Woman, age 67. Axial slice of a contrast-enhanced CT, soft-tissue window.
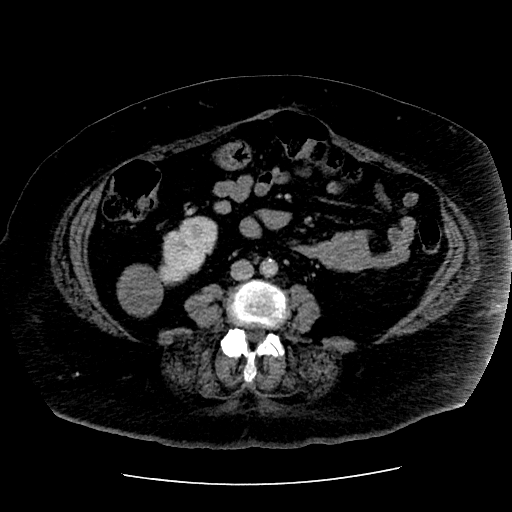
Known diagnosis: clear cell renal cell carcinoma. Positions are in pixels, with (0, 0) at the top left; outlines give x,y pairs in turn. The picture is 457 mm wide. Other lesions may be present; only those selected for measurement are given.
[{"finding": "mass in the right kidney", "details": "4.9 × 4.1 cm", "outline": "(138,263,146,264,154,269,162,288,159,306,149,315,140,317,124,311,116,288,123,269)"}]